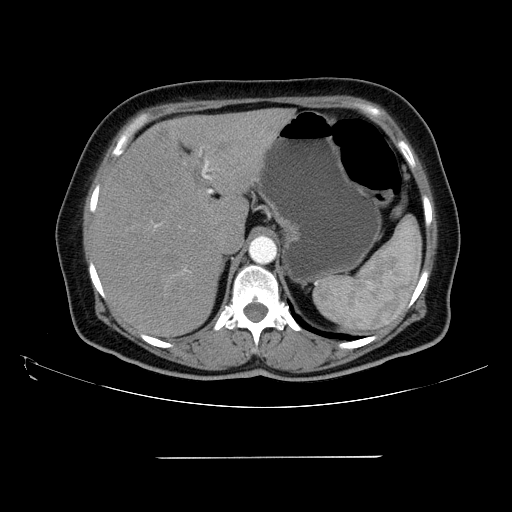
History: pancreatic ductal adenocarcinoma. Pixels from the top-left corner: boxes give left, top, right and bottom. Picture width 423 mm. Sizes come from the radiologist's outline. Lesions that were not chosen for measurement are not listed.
- Hepatic lesion: 19 × 17 mm; <box>152 122 171 143</box>
Axial slice of a contrast-enhanced CT, soft-tissue window.